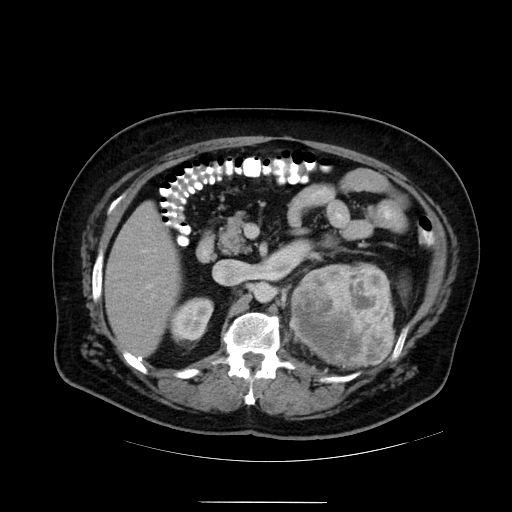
Picture 1: Contrast-enhanced CT, axial slice, soft-tissue window.
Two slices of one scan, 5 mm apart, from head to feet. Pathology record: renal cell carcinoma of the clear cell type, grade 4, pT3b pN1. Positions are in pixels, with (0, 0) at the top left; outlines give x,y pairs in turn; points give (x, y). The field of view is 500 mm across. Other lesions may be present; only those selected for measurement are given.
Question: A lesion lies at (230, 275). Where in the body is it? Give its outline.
Answer: Venous tumor thrombus, 8.7 cm in long axis; outline (293,242,306,245,310,250,306,261,278,278,256,276,234,283,226,279,227,266,229,263,262,264,272,254).
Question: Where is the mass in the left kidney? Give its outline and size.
Answer: Outline (368,264,379,268,387,277,393,309,393,342,387,356,377,364,342,367,321,358,295,334,290,324,291,299,301,279,314,269,330,265), 11.3 cm in long axis.
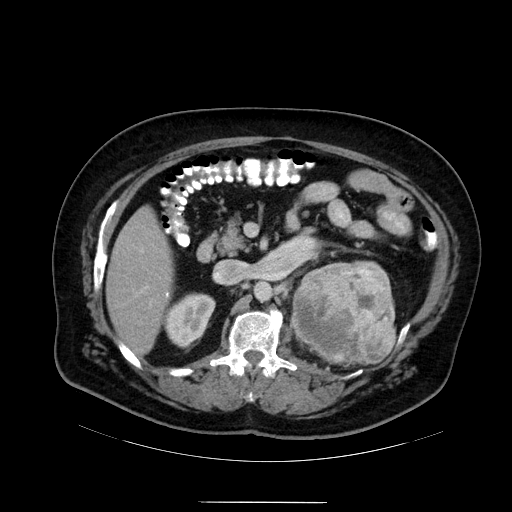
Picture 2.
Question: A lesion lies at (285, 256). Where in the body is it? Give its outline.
Answer: Venous tumor thrombus, 9.8 cm in long axis; outline (298,235,305,235,318,244,316,258,303,262,282,278,245,278,229,282,224,278,224,268,229,261,234,260,254,264).
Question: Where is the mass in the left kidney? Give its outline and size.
Answer: Outline (341,263,362,264,380,272,386,281,393,303,395,333,391,349,382,360,374,363,350,365,335,363,320,356,302,340,293,326,292,311,295,292,302,277,316,268), 11.2 cm in long axis.